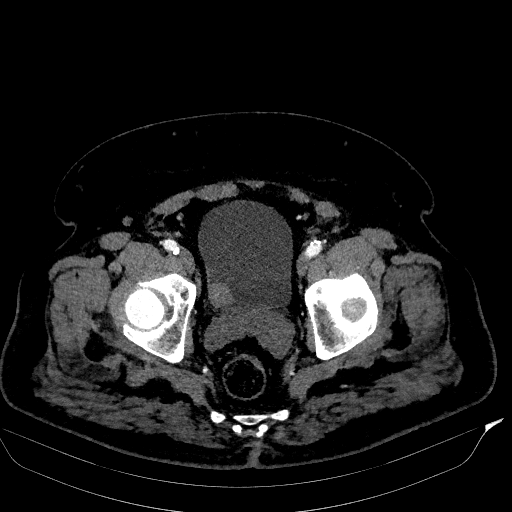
Picture 1: Arterial-phase CT, axial slice, soft-tissue window (W 300, L 70).
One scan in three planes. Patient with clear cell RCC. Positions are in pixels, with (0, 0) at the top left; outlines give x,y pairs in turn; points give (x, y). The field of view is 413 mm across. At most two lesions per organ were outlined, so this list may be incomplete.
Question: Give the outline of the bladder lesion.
Answer: Outline (219,282,223,283,228,286,231,292,233,301,232,303,217,307,211,303,209,296,209,286,211,284), 2.4 cm in long axis.
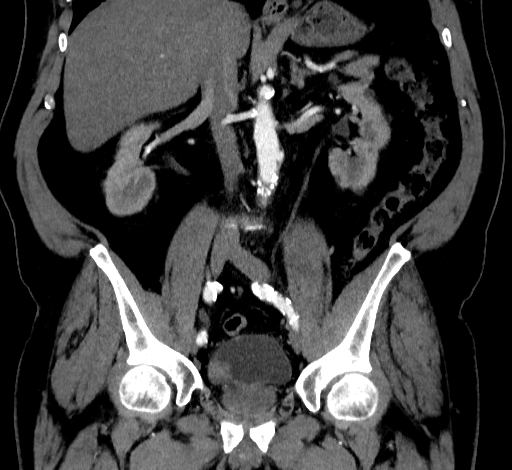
Picture 2: Contrast-enhanced CT (arterial phase), coronal reformat, soft-tissue window.
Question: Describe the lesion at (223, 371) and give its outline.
Answer: Bladder lesion, 2.1 cm in long axis; outline (210,360,220,360,226,361,231,367,230,377,219,383,215,383,211,380,208,374).
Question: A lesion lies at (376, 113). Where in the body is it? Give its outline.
Answer: Edge of the tumor in the left kidney, 1.6 × 0.9 cm; outline (369,101,372,101,373,103,377,104,384,114,381,115,372,114,371,107,367,104).
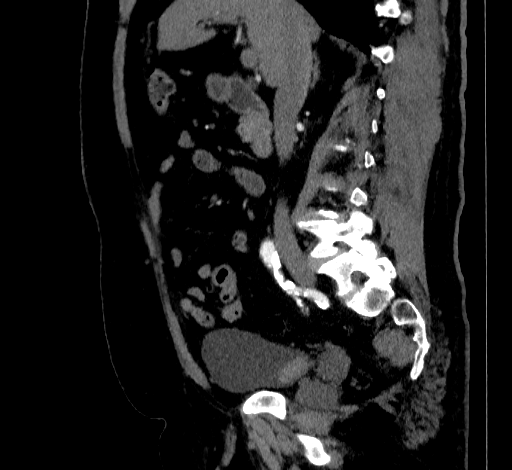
Picture 3: Sagittal reformat of a contrast-enhanced CT (arterial phase), soft-tissue window (W 300, L 70).
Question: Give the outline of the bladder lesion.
Answer: Outline (297,355,306,355,308,364,305,371,292,383,282,383,279,380,279,374,283,365), 3.0 × 1.6 cm.
Whole bladder lesion: 2.4 × 1.9 × 2.3 cm (long axis, short axis, height); volume about 4.8 mL.